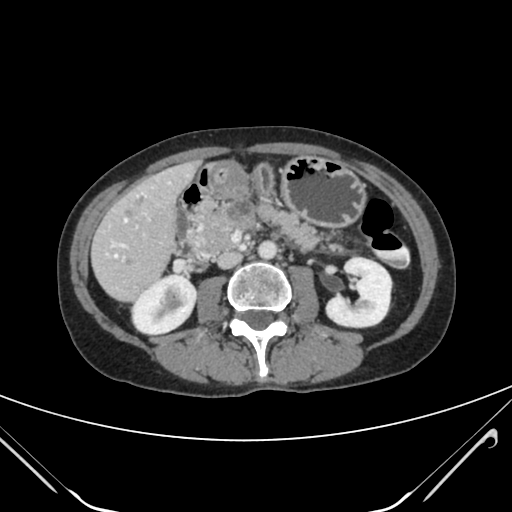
Picture 1: Axial slice of a contrast-enhanced CT, soft-tissue window (W 400, L 50).
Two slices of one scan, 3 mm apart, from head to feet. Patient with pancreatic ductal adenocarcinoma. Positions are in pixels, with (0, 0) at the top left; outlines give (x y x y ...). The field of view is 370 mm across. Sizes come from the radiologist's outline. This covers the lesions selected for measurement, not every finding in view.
FINDINGS: Tumor in the head of the pancreas: 25 × 24 mm, mean 60 HU; outline (236 192 245 192 250 194 256 202 257 214 254 220 248 224 236 224 228 219 226 214 225 205 227 199).
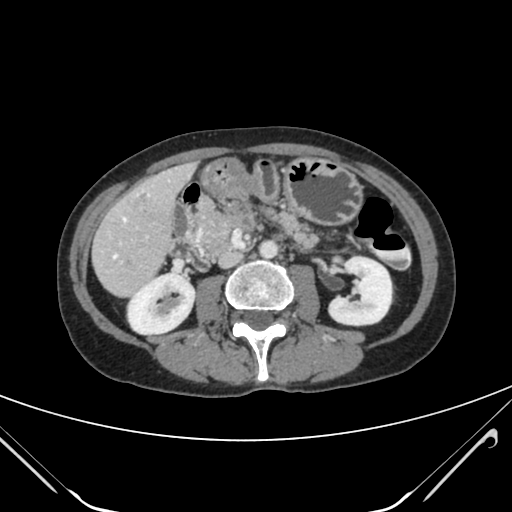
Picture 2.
FINDINGS: The edge of the tumor in the head of the pancreas is seen (16 × 13 mm); outline (242 199 247 201 250 208 249 213 242 216 234 215 232 211 232 200).